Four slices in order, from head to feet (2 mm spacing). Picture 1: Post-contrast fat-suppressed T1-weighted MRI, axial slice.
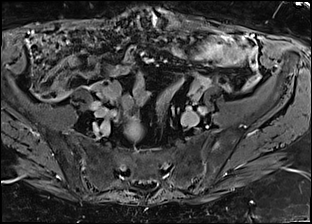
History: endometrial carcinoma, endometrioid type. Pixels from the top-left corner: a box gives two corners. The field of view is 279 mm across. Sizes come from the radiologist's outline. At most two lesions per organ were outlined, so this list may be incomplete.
- Edge of the uterus: 18 mm in long axis; box x1=125 y1=121 x2=143 y2=139
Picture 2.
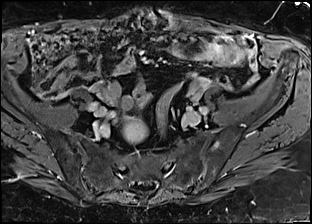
- Outer part of the uterus: 24 × 22 mm; box x1=122 y1=118 x2=147 y2=143
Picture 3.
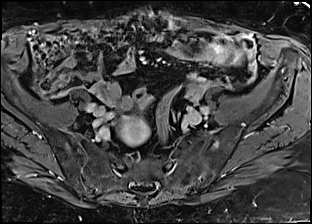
- Outer part of the uterus: 30 × 28 mm; box x1=117 y1=115 x2=149 y2=145
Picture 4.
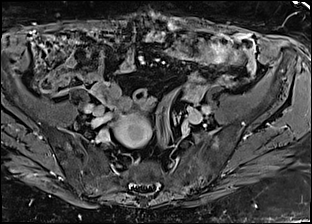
- Uterus: 34 × 33 mm; box x1=114 y1=112 x2=151 y2=147